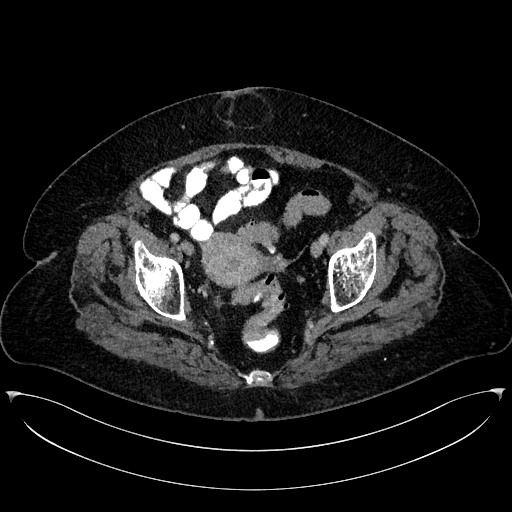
Picture 1: Venous-phase CT, axial slice, soft-tissue window (W 360, L 60).
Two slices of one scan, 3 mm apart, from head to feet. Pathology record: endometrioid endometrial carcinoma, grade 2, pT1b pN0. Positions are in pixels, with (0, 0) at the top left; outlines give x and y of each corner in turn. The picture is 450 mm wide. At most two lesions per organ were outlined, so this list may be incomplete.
FINDINGS: Uterus (wall and tumor together): 57 × 47 mm, mean 85 HU; <outline>215 233 233 233 260 251 264 264 260 273 249 281 232 287 221 286 205 274 202 267 203 243</outline>.
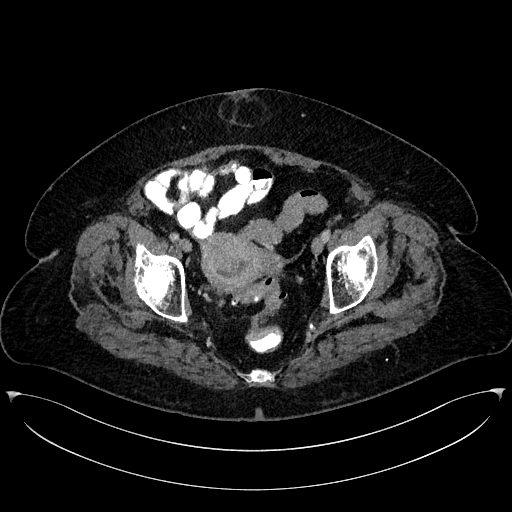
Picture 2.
FINDINGS: Uterus (wall and tumor together): 57 mm in long axis, mean 80 HU; <outline>219 233 235 234 250 241 258 250 261 259 261 269 258 277 236 288 219 288 208 279 200 266 200 249 202 243 209 237</outline>.